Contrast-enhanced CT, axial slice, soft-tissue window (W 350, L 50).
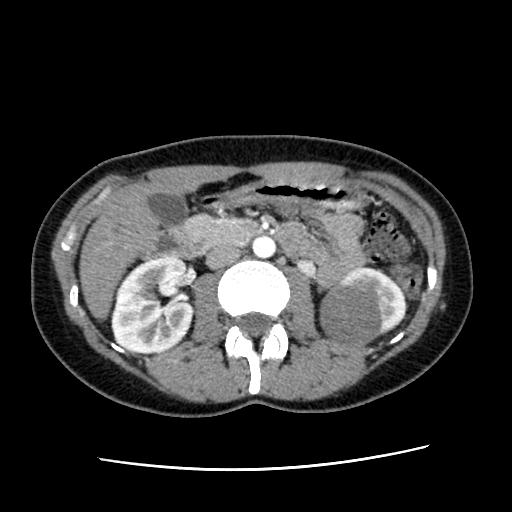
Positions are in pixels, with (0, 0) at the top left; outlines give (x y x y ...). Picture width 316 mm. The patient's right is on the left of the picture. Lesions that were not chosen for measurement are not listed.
The picture shows a mass in the left kidney, 4.0 × 3.7 cm, about 45 HU; outline (340 285 356 286 376 299 381 316 378 331 371 340 359 345 345 344 332 339 324 331 319 314 322 300 331 289).
Pathology of the mass in the left kidney: clear cell RCC.